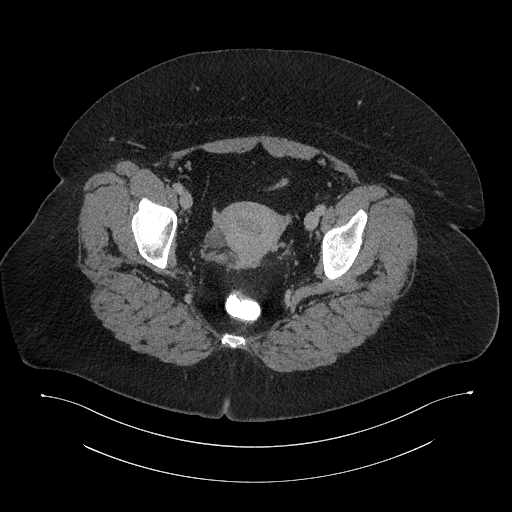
Picture 1: Contrast-enhanced CT (venous phase), axial slice, soft-tissue window (W 400, L 50).
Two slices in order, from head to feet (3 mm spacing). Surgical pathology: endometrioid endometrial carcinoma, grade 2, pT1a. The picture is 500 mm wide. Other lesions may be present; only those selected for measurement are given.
The picture shows the uterus (wall and tumor together), 68 mm in long axis, averaging 65 HU.
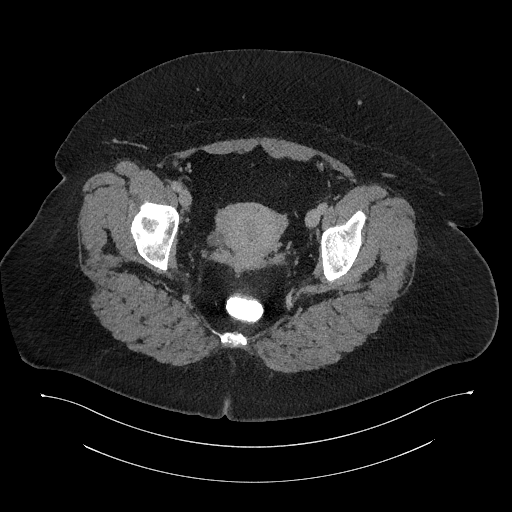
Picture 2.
Uterus (wall and tumor together): 74 × 71 mm, about 65 HU.